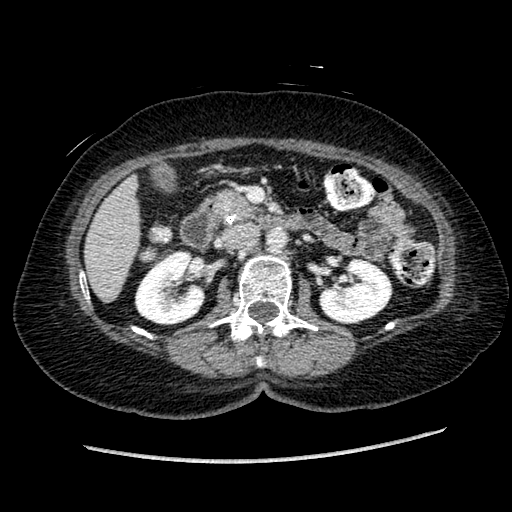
Venous-phase CT, axial slice, soft-tissue window (W 350, L 50).
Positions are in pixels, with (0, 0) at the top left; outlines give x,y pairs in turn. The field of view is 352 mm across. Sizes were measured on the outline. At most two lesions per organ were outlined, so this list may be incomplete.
- Tumor in the head of the pancreas: 27 mm in long axis, about 115 HU; outline (224,191,234,191,240,194,248,200,251,209,249,218,241,221,235,219,232,214,224,216,219,215,215,209,215,201,218,195)
Pathology of the tumor in the head of the pancreas: ductal adenocarcinoma of the pancreas.